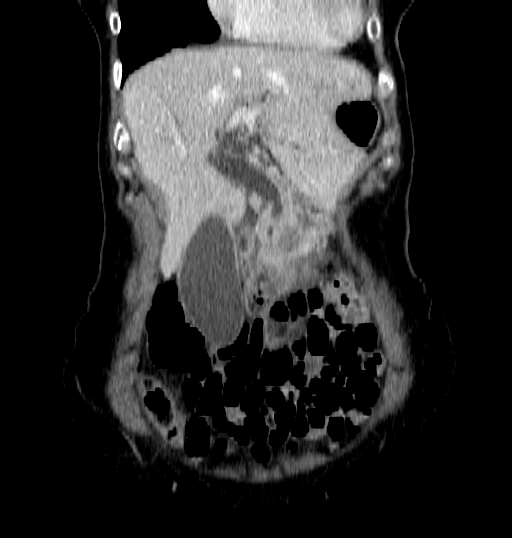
Contrast-enhanced CT, coronal reformat, soft-tissue window (W 300, L 70).
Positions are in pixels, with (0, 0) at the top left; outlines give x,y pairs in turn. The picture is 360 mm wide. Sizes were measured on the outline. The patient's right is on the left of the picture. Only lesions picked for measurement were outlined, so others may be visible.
- Pancreatic mass (part 1 of 2): 16 × 10 mm; outline (280,188,294,188,296,189,297,198,294,200,287,200,280,195,277,189)
- Pancreatic mass (part 2 of 2): 42 mm in long axis, mean 95 HU; outline (275,218,295,218,298,225,318,236,318,240,306,254,295,259,282,259,276,255,268,255,263,250,265,240,261,237,261,229)
The pancreatic mass proved to be pancreatic ductal adenocarcinoma.